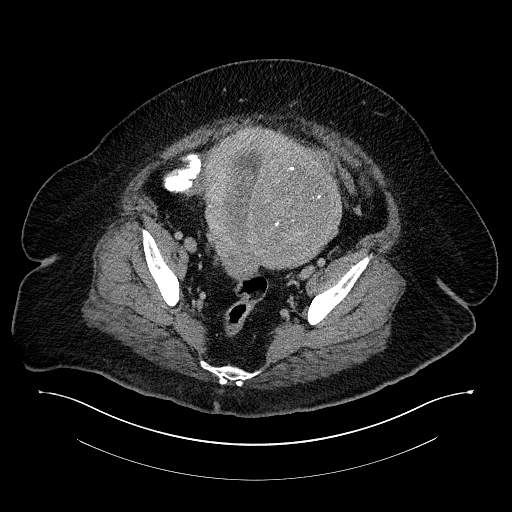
Picture 1: Axial slice of a contrast-enhanced CT, soft-tissue window (W 350, L 50).
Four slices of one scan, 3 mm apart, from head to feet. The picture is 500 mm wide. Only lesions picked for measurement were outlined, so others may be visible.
The uterus (wall and tumor together) is seen (149 × 136 mm, averaging 70 HU).
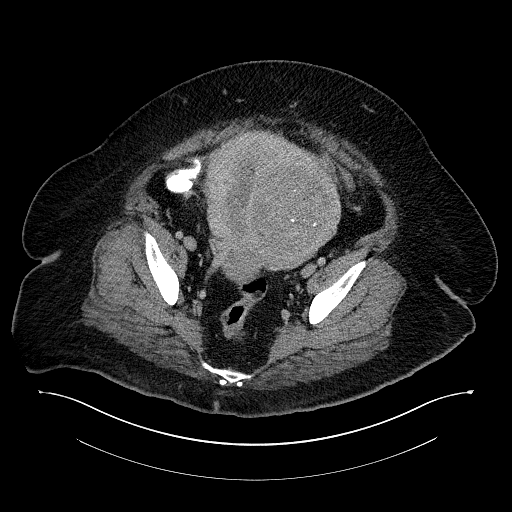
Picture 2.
The uterus (wall and tumor together) is seen (149 mm in long axis, about 70 HU).
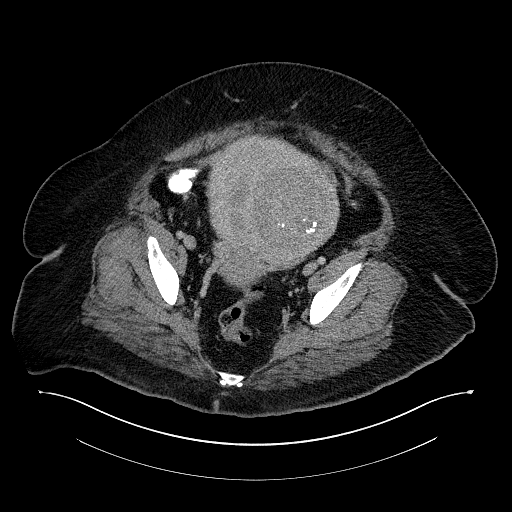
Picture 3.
The uterus (wall and tumor together) is seen (149 mm in long axis, mean 75 HU).
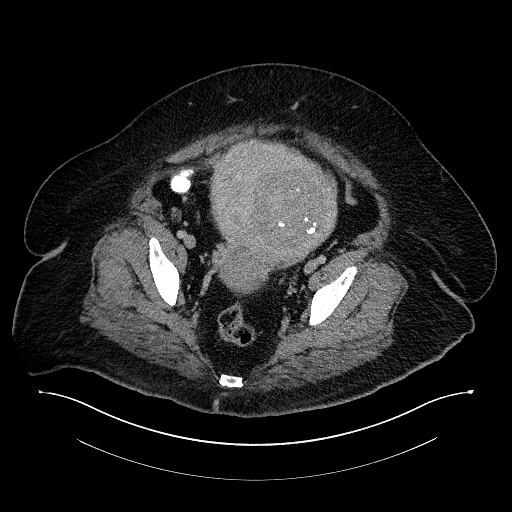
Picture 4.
The uterus (wall and tumor together) is seen (151 mm in long axis, about 75 HU).
The tumor in the uterus proved to be endometrioid endometrial carcinoma.